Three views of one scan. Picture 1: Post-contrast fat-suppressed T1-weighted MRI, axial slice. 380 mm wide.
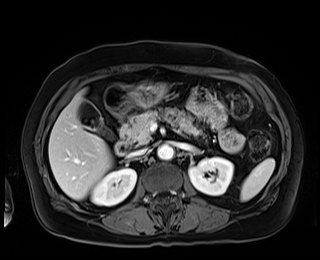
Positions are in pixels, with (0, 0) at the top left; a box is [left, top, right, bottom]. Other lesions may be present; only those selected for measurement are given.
A pancreatic mass is seen (30 mm in long axis); box [131, 116, 149, 136].
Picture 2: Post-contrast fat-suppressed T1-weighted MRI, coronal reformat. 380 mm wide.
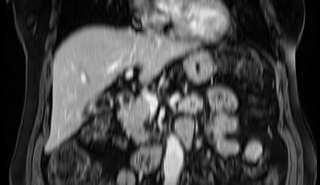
Pancreatic mass: 30 × 18 mm; box [131, 101, 149, 121].
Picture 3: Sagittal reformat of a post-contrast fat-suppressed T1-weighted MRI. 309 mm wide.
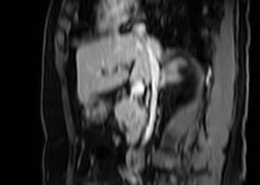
Pancreatic mass: 29 × 24 mm; box [116, 101, 134, 121].
Whole pancreatic mass: 30 × 22 mm across and 25 mm from top to bottom; volume about 6.7 mL.